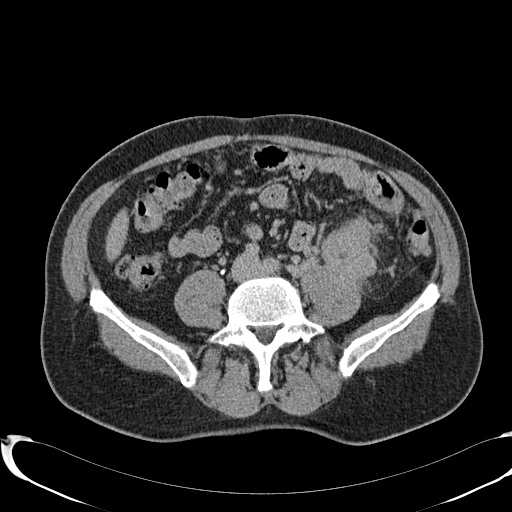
Picture 1: Axial slice of a delayed-phase CT, soft-tissue window (W 400, L 40), mean of 3 thin slices.
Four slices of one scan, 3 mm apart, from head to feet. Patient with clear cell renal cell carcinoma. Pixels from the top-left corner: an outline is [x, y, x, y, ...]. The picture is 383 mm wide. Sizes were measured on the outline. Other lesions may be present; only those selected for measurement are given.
- Outer part of the outlined region in the left kidney: 46 × 44 mm; outline [349, 220, 369, 221, 381, 238, 381, 260, 373, 273, 365, 276, 343, 274, 330, 267, 323, 256, 323, 243, 327, 234]
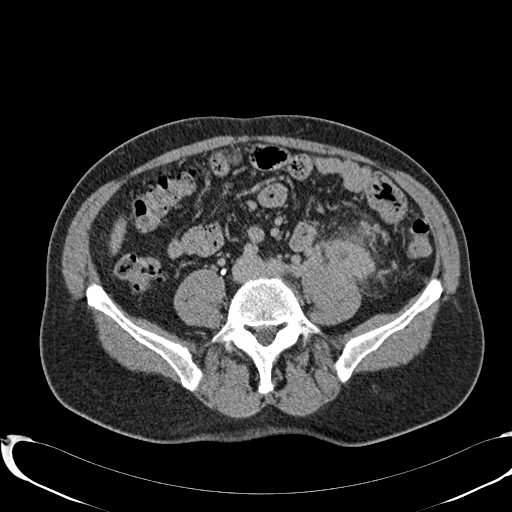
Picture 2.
- Edge of the outlined region in the left kidney: 42 × 38 mm; outline [356, 225, 362, 225, 369, 228, 376, 240, 374, 266, 371, 271, 360, 277, 353, 277, 334, 271, 328, 265, 325, 254, 326, 244, 331, 236]
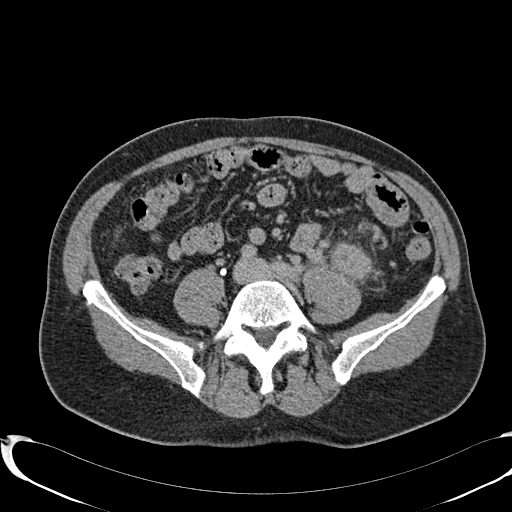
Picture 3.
- Edge of the outlined region in the left kidney: 36 mm in long axis; outline [337, 241, 346, 241, 362, 246, 370, 257, 371, 268, 369, 273, 364, 276, 348, 276, 338, 273, 331, 262, 331, 247, 333, 243]
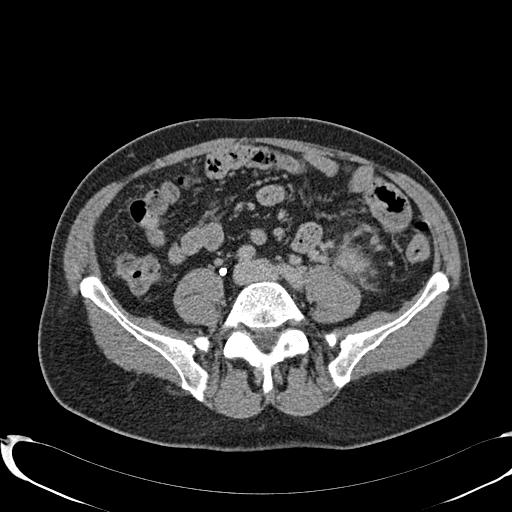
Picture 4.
- Edge of the outlined region in the left kidney: 26 mm in long axis; outline [342, 247, 349, 247, 359, 250, 366, 260, 366, 267, 364, 271, 358, 275, 352, 276, 339, 271, 335, 264, 337, 249]